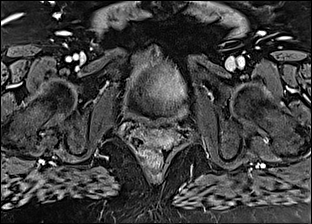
Post-contrast fat-suppressed T1-weighted MRI, axial slice.
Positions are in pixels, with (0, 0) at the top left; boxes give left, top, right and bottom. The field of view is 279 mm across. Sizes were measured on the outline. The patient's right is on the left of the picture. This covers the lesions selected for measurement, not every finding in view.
The picture shows the edge of the uterus (part 1 of 2), 27 × 16 mm; <box>148 129 175 147</box>. The picture shows the edge of the uterus (part 2 of 2), 39 mm in long axis; <box>147 64 186 105</box>.